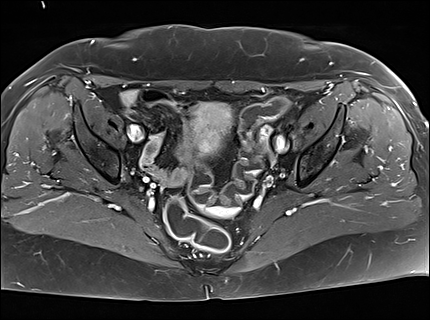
Picture 1: Axial slice of a post-contrast fat-suppressed T1-weighted MRI.
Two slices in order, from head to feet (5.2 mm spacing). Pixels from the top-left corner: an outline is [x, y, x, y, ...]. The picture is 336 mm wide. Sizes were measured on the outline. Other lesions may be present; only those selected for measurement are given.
- Edge of the uterus: 44 × 34 mm; outline [203, 101, 223, 103, 232, 112, 231, 130, 225, 144, 218, 151, 207, 155, 199, 153, 196, 147, 190, 121, 194, 107]
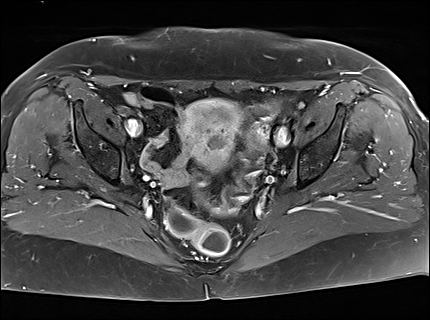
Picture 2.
- Uterus (wall and tumor together): 58 × 46 mm; outline [213, 98, 235, 102, 241, 113, 241, 123, 231, 158, 223, 170, 216, 172, 209, 171, 197, 162, 185, 145, 182, 134, 182, 120, 185, 109, 195, 102]
Pathology of the tumor in the uterus: endometrioid adenocarcinoma of the endometrium.